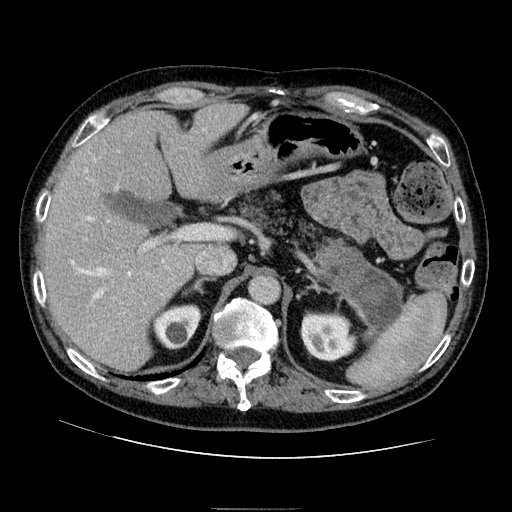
Picture 1: Axial slice of a venous-phase CT, soft-tissue window (W 360, L 60).
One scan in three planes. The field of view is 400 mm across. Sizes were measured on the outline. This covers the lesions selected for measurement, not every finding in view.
The picture shows a mass in the pancreas, 84 × 38 mm, averaging 40 HU.
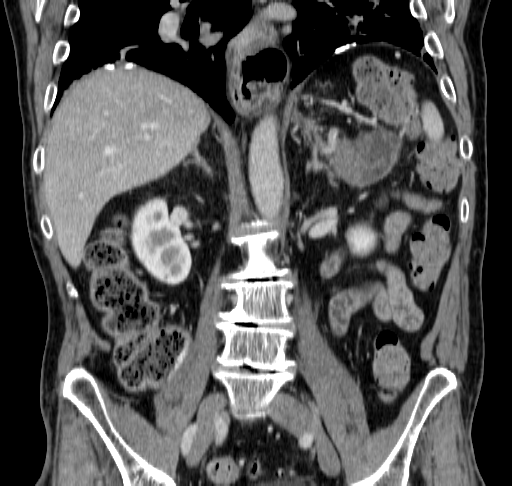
Picture 2: Venous-phase CT, coronal reformat, soft-tissue window (W 360, L 60).
Mass in the pancreas (part 1 of 2): 7 × 1 mm. The picture shows a mass in the pancreas (part 2 of 2), 58 × 46 mm, averaging 35 HU.
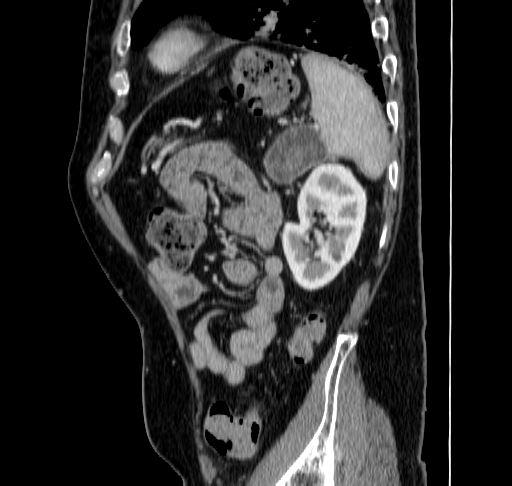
Picture 3: Contrast-enhanced CT (venous phase), sagittal reformat, soft-tissue window (W 360, L 60).
The picture shows a mass in the pancreas, 56 mm in long axis, about 30 HU.
Whole mass in the pancreas: 85 × 42 mm across and 54 mm from top to bottom; volume about 78 mL.